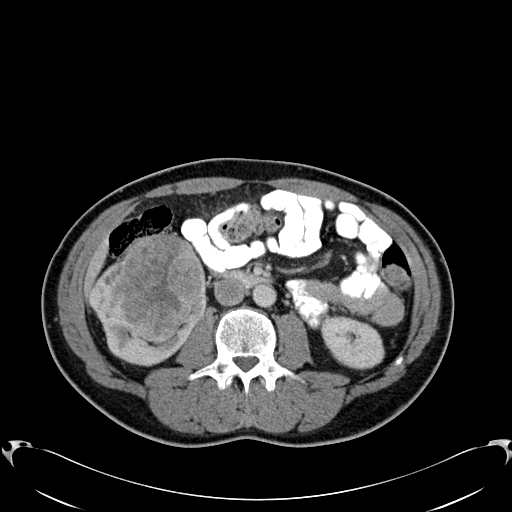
Axial slice of a CT, soft-tissue window (W 350, L 50).
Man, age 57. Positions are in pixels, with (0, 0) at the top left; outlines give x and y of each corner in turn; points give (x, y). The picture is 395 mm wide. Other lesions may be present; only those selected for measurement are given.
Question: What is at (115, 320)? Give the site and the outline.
Answer: Outlined region in the right kidney; <outline>110 302 121 304 126 312 125 321 121 324 115 326 106 324 102 322 100 317 101 306</outline>.
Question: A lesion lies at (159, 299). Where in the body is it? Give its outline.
Answer: Mass in the right kidney, 84 × 81 mm, mean 60 HU; <outline>150 235 169 236 187 243 205 279 205 302 201 314 185 330 166 339 151 339 134 333 124 305 117 300 105 301 99 291 100 279 106 269 125 255 133 241</outline>.
The mass in the right kidney proved to be renal cell carcinoma of the clear cell type.